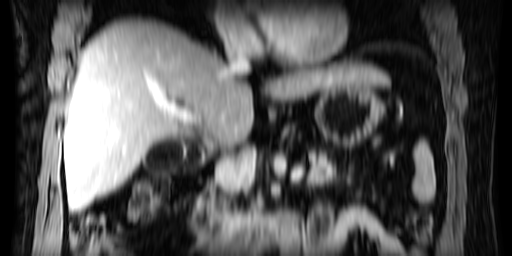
Coronal reformat of a post-contrast fat-suppressed T1-weighted MRI.
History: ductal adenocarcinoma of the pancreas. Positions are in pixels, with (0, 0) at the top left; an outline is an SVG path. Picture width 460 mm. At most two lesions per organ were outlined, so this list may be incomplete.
- Retroperitoneal lymph node: 39 mm in short axis; outline M244 145H255L256 163L249 194H232L226 191L215 179V161L223 153L230 152Z